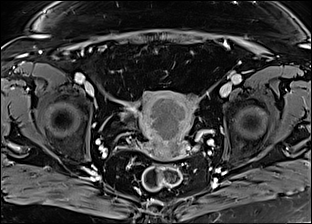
Picture 1: Post-contrast fat-suppressed T1-weighted MRI, axial slice. 279 mm wide.
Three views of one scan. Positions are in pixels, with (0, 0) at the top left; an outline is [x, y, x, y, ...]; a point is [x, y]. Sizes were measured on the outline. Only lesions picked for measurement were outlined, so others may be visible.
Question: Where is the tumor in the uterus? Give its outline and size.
Answer: Outline [157, 98, 172, 98, 183, 104, 185, 108, 186, 118, 180, 124, 178, 134, 170, 140, 163, 140, 156, 130, 150, 127, 152, 120, 149, 113, 151, 106], 40 × 34 mm.
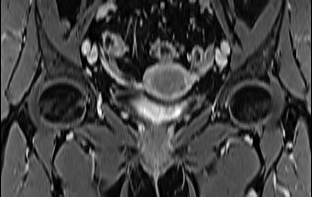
Picture 2: Post-contrast fat-suppressed T1-weighted MRI, coronal reformat. 279 mm wide.
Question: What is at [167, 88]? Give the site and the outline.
Answer: Tumor in the uterus, 34 × 28 mm; outline [163, 67, 174, 67, 176, 71, 185, 74, 186, 88, 173, 97, 166, 97, 161, 95, 149, 84, 157, 72, 165, 71, 165, 69, 162, 68].
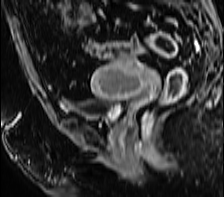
Picture 3: Post-contrast fat-suppressed T1-weighted MRI, sagittal reformat. 200 mm wide.
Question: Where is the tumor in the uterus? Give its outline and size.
Answer: Outline [123, 58, 137, 58, 143, 65, 141, 68, 116, 68, 114, 70, 124, 74, 135, 72, 140, 81, 138, 91, 126, 94, 125, 97, 118, 95, 109, 97, 99, 91, 97, 83, 100, 74, 105, 71, 106, 67, 117, 66, 114, 63], 46 × 32 mm.
Over the whole scan the tumor in the uterus measures 42 × 33 mm across and 36 mm from top to bottom, about 19 mL.
Pathology of the tumor in the uterus: endometrioid adenocarcinoma of the endometrium.